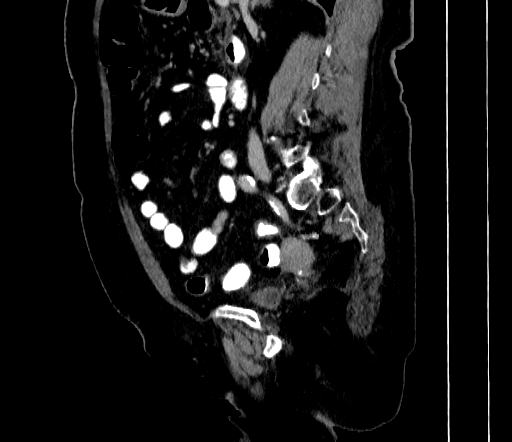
Venous-phase CT, sagittal reformat, soft-tissue window (W 300, L 70).
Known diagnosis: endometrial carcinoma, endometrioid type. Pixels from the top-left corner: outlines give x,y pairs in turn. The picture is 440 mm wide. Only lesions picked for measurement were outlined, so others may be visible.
[{"finding": "endometrial mass", "details": "26 × 20 mm, averaging 60 HU", "outline": "(287,250,300,250,307,254,306,259,309,261,303,268,291,272,283,270,279,264,284,258,282,252)"}]